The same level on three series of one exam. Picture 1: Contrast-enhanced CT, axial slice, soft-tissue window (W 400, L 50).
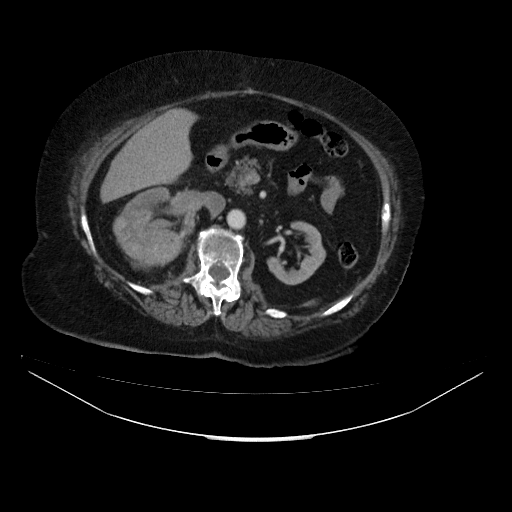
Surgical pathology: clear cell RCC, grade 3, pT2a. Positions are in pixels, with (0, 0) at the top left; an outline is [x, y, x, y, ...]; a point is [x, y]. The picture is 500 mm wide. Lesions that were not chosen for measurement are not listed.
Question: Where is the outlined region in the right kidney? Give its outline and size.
Answer: Outline [139, 202, 151, 204, 150, 222, 178, 237, 179, 250, 168, 263, 155, 266, 139, 263, 126, 255, 118, 244, 113, 224, 129, 206], 7.0 × 5.6 cm, mean 45 HU.
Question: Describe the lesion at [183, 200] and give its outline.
Answer: Venous tumor thrombus, 3.4 × 1.9 cm, mean 45 HU; outline [191, 190, 201, 194, 201, 203, 198, 207, 191, 207, 181, 214, 175, 214, 171, 211, 170, 201, 179, 192].
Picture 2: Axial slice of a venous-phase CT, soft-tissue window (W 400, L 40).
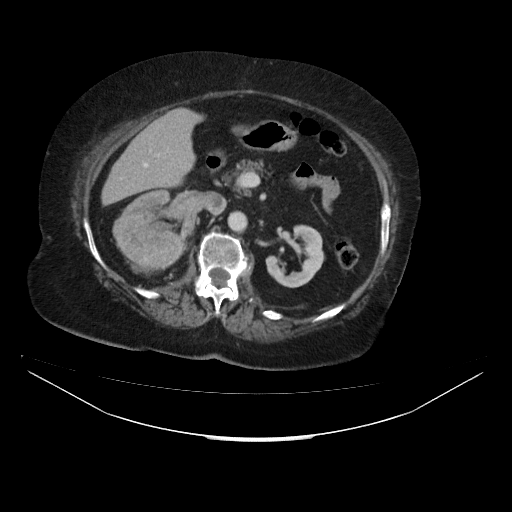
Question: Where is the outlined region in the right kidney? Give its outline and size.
Answer: Outline [156, 198, 159, 202, 152, 208, 155, 218, 150, 227, 176, 234, 181, 239, 183, 248, 178, 259, 168, 266, 151, 272, 135, 272, 115, 240, 114, 221, 129, 206, 144, 199], 7.6 × 7.1 cm, mean 65 HU.
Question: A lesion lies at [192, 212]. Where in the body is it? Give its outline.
Answer: Venous tumor thrombus, 6.3 × 3.6 cm, about 65 HU; outline [182, 192, 213, 192, 222, 197, 222, 205, 216, 210, 210, 211, 201, 208, 193, 225, 187, 231, 182, 229, 186, 214, 178, 220, 161, 215, 177, 194].
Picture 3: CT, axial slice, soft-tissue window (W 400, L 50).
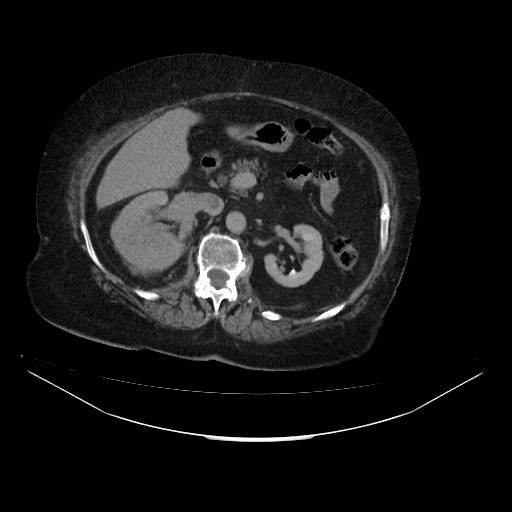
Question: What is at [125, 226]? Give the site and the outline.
Answer: Outlined region in the right kidney, 7.4 cm in long axis, about 45 HU; outline [125, 209, 141, 209, 146, 212, 155, 232, 170, 234, 179, 242, 181, 249, 179, 258, 167, 268, 151, 275, 134, 274, 119, 256, 112, 238, 112, 226, 118, 213].
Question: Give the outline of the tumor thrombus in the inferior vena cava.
Answer: Outline [188, 192, 215, 194, 220, 202, 219, 207, 195, 210, 191, 230, 179, 234, 180, 222, 170, 219, 166, 214, 173, 197], 5.5 × 4.0 cm, about 45 HU.
The outlined region in the right kidney measures 45 HU on picture 1, 65 HU on picture 2 (venous phase) and 45 HU on picture 3.